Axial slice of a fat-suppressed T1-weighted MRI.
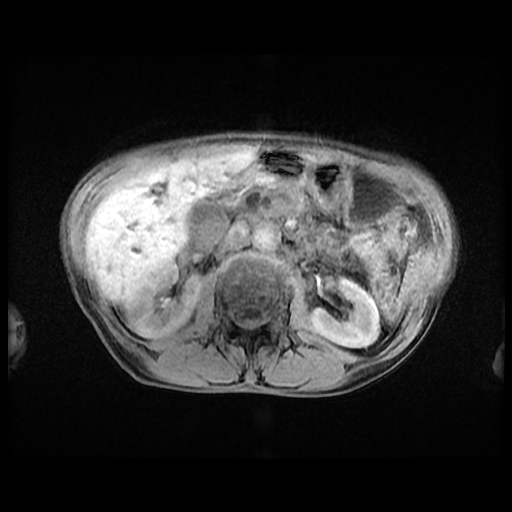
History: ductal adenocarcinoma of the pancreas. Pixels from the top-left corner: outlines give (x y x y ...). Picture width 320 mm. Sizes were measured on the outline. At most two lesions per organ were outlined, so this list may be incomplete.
FINDINGS: Outer part of the region outlined as the pancreatic duct: 1.4 × 0.5 cm; outline (286 193 291 196 293 204 290 205 283 197 273 198 273 194).